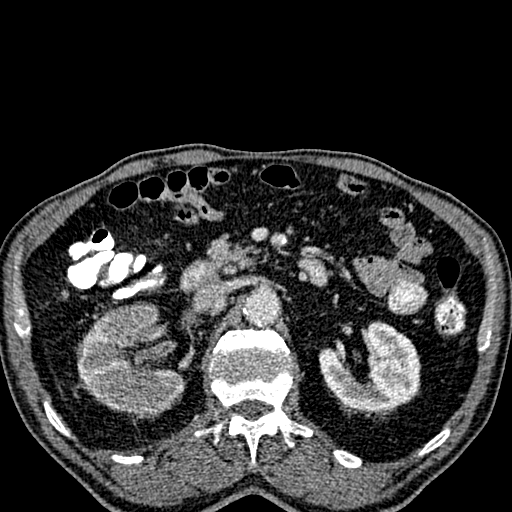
TECHNIQUE: Axial slice of a contrast-enhanced CT (venous phase), soft-tissue window (W 360, L 60).
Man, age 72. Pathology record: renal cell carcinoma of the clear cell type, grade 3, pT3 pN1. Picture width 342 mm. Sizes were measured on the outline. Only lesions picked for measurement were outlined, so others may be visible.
FINDINGS:
1. The picture shows the outlined region in the right kidney (part 1 of 2), 76 mm in long axis, mean 85 HU.
2. The outlined region in the right kidney (part 2 of 2) is seen (16 mm in long axis).